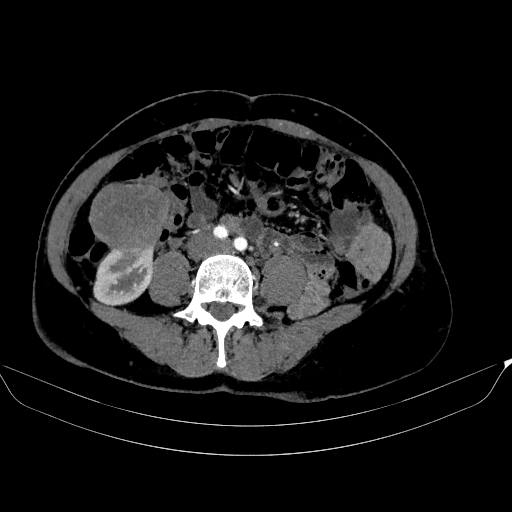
Contrast-enhanced CT (arterial phase), axial slice, soft-tissue window (W 300, L 70).
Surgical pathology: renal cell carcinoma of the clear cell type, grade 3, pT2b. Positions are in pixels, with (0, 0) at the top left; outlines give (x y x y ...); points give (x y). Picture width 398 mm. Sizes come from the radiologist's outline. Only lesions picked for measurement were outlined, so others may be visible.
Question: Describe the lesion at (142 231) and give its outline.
Answer: Tumor in the right kidney, 63 × 56 mm; outline (116 183 145 185 159 189 166 195 168 203 167 214 160 233 149 246 136 250 121 249 104 242 95 233 91 226 90 212 96 196 107 185).